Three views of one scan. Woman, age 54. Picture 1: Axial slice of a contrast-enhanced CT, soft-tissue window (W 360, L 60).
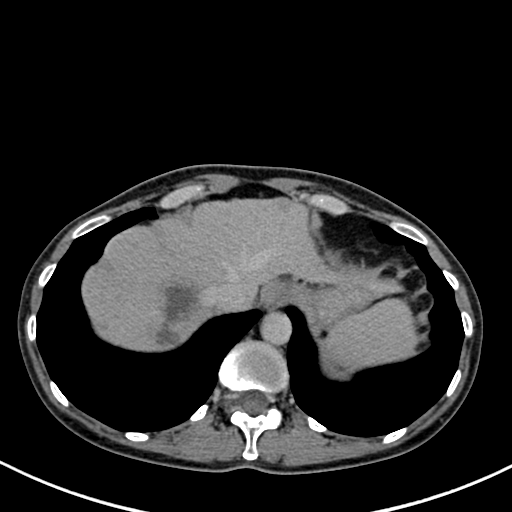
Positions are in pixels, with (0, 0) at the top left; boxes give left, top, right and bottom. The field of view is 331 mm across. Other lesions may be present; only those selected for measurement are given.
[{"finding": "outer part of the hepatic mass (no. 1)", "details": "1.8 × 1.5 cm", "box": "<box>154 326 180 348</box>"}, {"finding": "hepatic mass (no. 2)", "details": "3.5 × 3.4 cm, averaging 35 HU", "box": "<box>152 275 201 325</box>"}]
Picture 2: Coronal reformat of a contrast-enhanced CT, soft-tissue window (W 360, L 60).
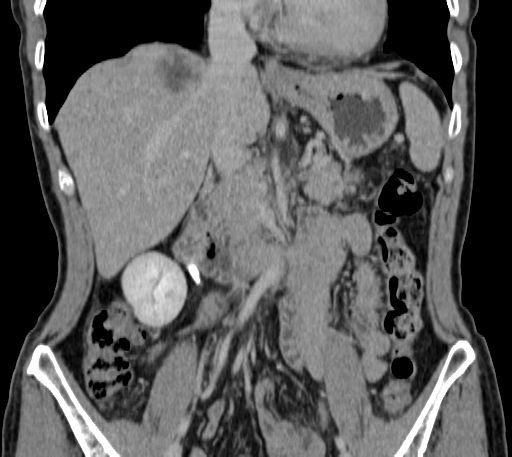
[{"finding": "hepatic mass (no. 2)", "details": "3.7 cm in long axis, averaging 45 HU", "box": "<box>152 49 206 94</box>"}]
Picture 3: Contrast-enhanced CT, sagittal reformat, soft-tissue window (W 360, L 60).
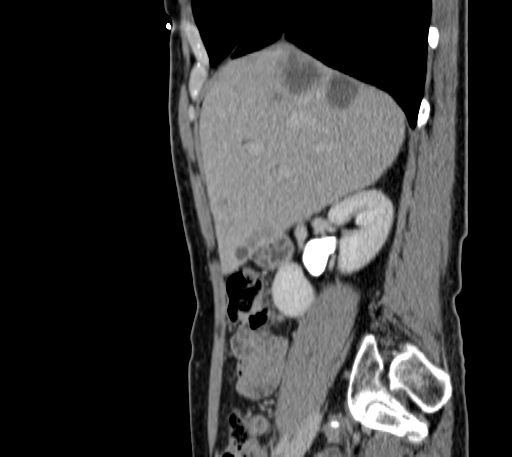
[{"finding": "hepatic mass (no. 2)", "details": "3.7 cm in long axis, averaging 35 HU", "box": "<box>270 49 325 94</box>"}, {"finding": "hepatic mass (no. 1)", "details": "2.8 × 2.5 cm, averaging 25 HU", "box": "<box>321 72 361 113</box>"}]
Over the whole scan the hepatic mass (no. 2) measures 3.5 × 3.4 cm across and 3.0 cm from top to bottom, about 17 mL.